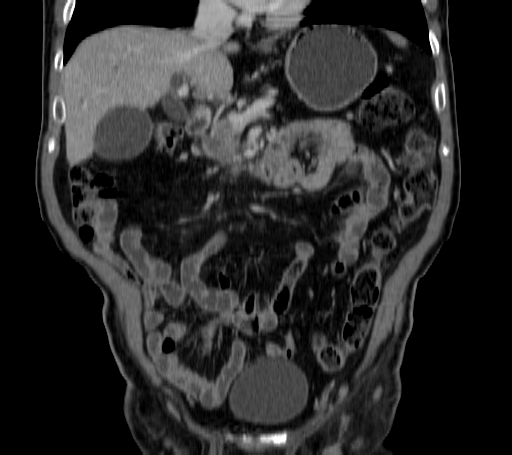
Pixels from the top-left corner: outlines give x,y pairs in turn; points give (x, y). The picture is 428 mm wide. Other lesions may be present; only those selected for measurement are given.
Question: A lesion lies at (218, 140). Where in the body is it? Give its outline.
Answer: Tumor in the head of the pancreas, 41 × 28 mm, about 55 HU; outline (217,120,227,120,225,124,232,132,233,139,236,141,236,145,233,148,236,151,240,153,234,156,238,162,236,164,230,164,227,161,215,161,209,157,208,153,202,148,202,138,208,136,213,123).
The tumor in the head of the pancreas proved to be pancreatic ductal adenocarcinoma.
Contrast-enhanced CT, coronal reformat, soft-tissue window (W 400, L 90).